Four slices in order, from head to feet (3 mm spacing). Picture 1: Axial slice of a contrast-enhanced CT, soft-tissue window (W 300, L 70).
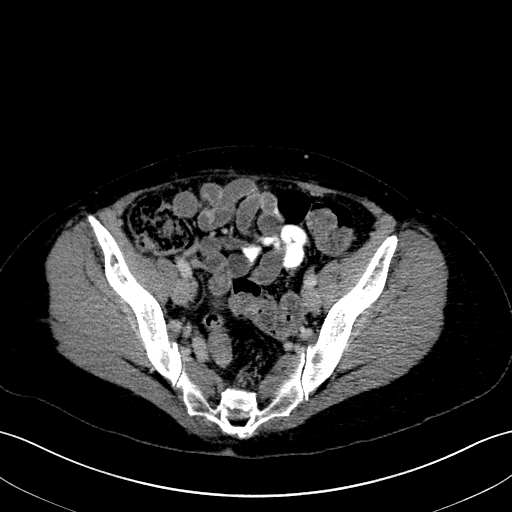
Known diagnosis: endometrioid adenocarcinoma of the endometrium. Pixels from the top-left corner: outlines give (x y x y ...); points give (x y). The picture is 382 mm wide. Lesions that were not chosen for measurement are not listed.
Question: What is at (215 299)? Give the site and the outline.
Answer: Edge of the uterus, 1.2 × 1.1 cm; outline (214 297 221 297 224 302 224 308 218 310 212 309 210 306 211 299).
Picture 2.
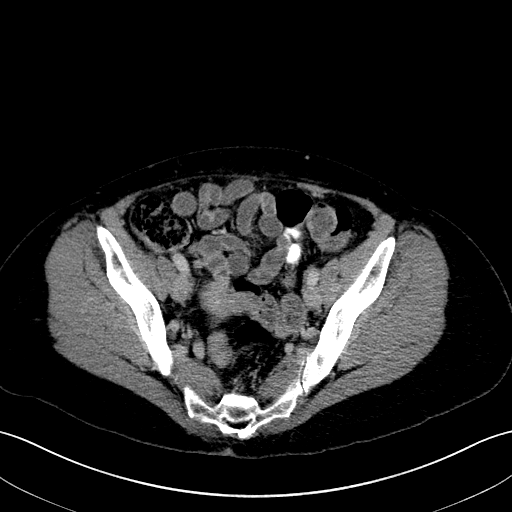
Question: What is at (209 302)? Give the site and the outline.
Answer: Outer part of the uterus, 2.3 × 2.0 cm; outline (209 284 217 284 220 286 223 291 225 302 223 310 218 312 211 312 200 304 199 301 199 293 203 286).
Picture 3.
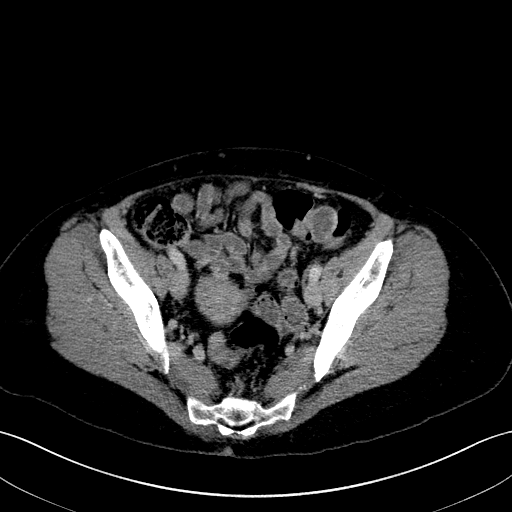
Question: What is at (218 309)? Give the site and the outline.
Answer: Outer part of the uterus, 4.0 × 3.2 cm; outline (207 276 218 277 230 282 242 296 242 310 235 320 227 324 209 320 200 314 196 306 194 291 196 284).
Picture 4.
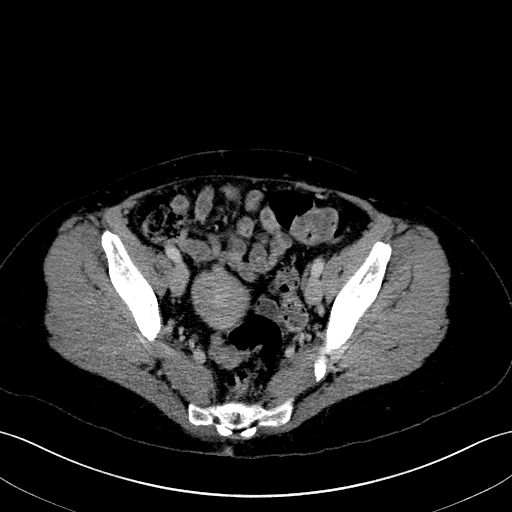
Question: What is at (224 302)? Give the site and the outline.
Answer: Uterus, 4.6 × 4.2 cm, about 75 HU; outline (206 271 218 271 231 275 241 282 249 294 250 300 247 311 228 328 219 330 212 327 200 318 192 300 193 282).